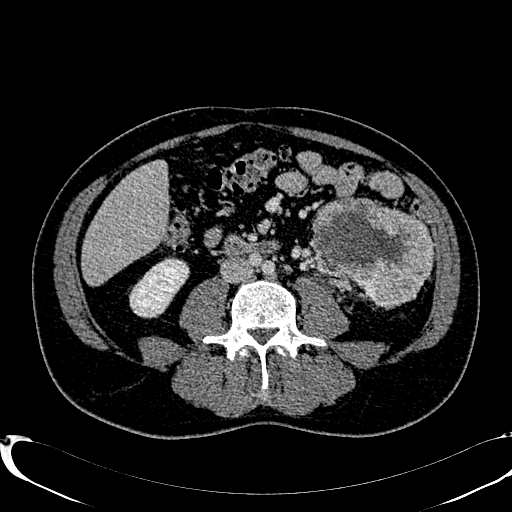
Picture 1: Axial slice of a contrast-enhanced CT (venous phase), soft-tissue window (W 300, L 70).
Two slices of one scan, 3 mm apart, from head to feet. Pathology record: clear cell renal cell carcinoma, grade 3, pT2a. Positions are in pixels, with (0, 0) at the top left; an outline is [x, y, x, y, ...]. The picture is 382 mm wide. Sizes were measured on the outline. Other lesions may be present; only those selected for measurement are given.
The picture shows the outlined region in the left kidney, 97 × 68 mm, mean 65 HU; outline [365, 197, 411, 216, 422, 223, 431, 239, 433, 259, 426, 278, 413, 299, 392, 307, 383, 307, 374, 303, 363, 288, 352, 280, 319, 271, 313, 225, 320, 208, 337, 200].
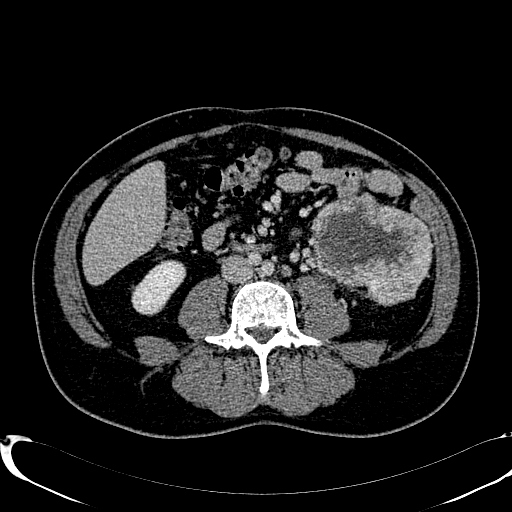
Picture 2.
The outlined region in the left kidney is seen (96 × 72 mm, mean 65 HU); outline [366, 192, 378, 202, 410, 214, 422, 221, 427, 229, 432, 252, 428, 270, 413, 298, 383, 305, 372, 299, 365, 286, 341, 283, 319, 270, 316, 260, 313, 222, 320, 210, 329, 203].